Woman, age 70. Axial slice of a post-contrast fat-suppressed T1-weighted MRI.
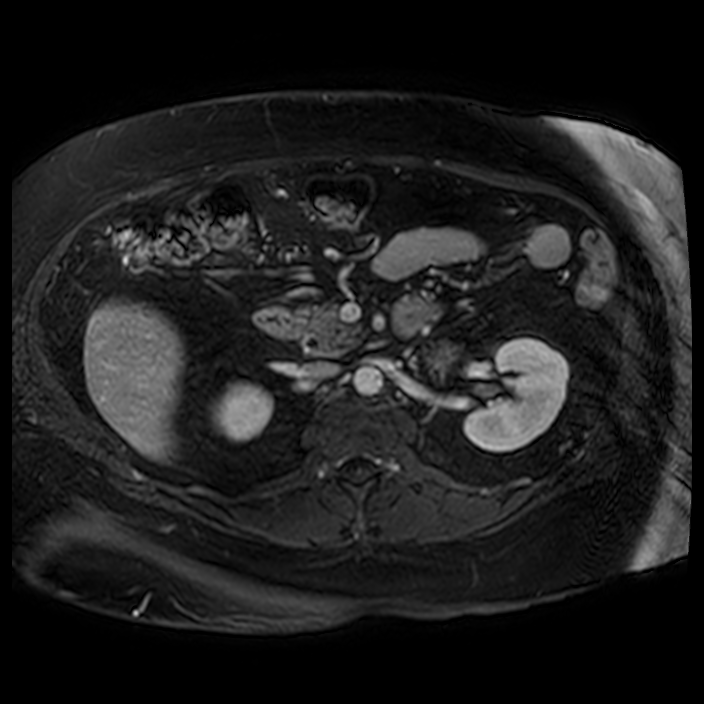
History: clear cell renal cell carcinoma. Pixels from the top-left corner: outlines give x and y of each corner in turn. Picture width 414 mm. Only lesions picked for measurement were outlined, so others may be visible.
FINDINGS: The edge of the tumor in the left kidney is seen (23 mm in long axis); <outline>442 339 449 339 454 341 460 348 460 358 458 363 451 370 443 373 433 373 430 371 426 360 429 347 434 342</outline>.